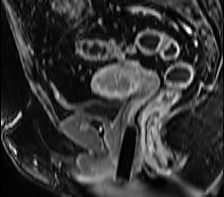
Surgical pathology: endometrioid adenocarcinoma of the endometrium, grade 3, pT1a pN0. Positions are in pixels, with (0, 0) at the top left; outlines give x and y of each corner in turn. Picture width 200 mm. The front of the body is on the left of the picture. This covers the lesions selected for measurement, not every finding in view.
Selected for measurement:
- Tumor in the uterus: 42 mm in long axis; <outline>122 60 135 60 141 69 140 71 131 72 128 76 131 83 131 90 127 95 120 97 117 95 118 92 108 91 100 86 96 80 97 76 111 72 125 74 126 72 112 65</outline>
Post-contrast fat-suppressed T1-weighted MRI, sagittal reformat.